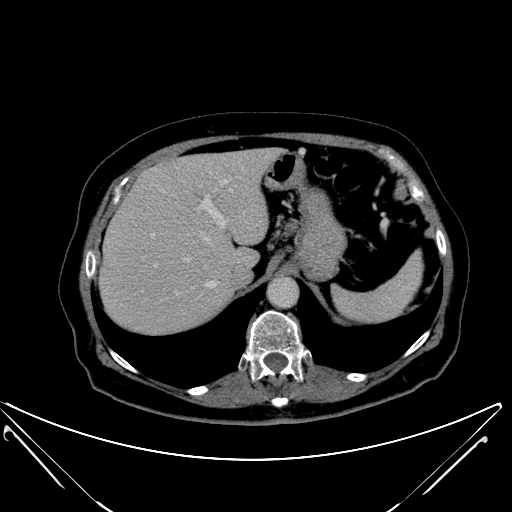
Picture 1: Contrast-enhanced CT, axial slice, soft-tissue window (W 300, L 70), mean of 3 thin slices.
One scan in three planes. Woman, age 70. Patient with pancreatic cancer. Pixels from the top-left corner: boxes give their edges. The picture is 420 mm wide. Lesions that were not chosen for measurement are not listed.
FINDINGS: Perigastric lymph node: 15 × 11 mm, about 35 HU; box (left=284, top=222, right=298, bottom=237).
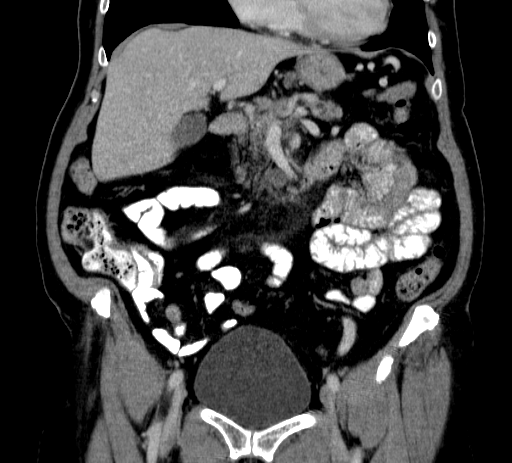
Picture 2: Coronal reformat of a contrast-enhanced CT, soft-tissue window (W 300, L 70).
FINDINGS: A perigastric lymph node is seen (16 × 13 mm, about 25 HU); box (left=283, top=71, right=297, bottom=87).
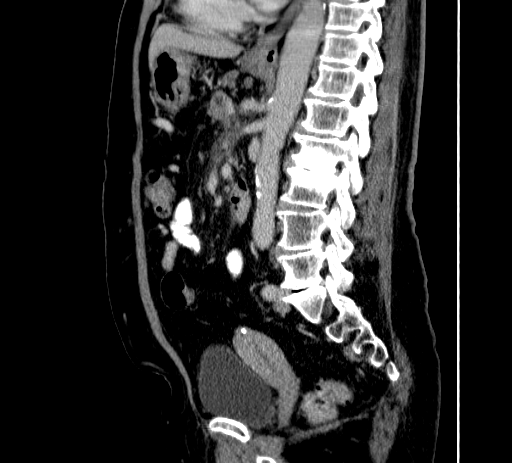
Picture 3: Contrast-enhanced CT, sagittal reformat, soft-tissue window (W 300, L 70).
FINDINGS: Perigastric lymph node: 17 × 13 mm, about 40 HU; box (left=222, top=69, right=238, bottom=87).
Over the whole scan the perigastric lymph node measures 15 × 11 × 15 mm (long axis, short axis, height), about 1.4 mL.